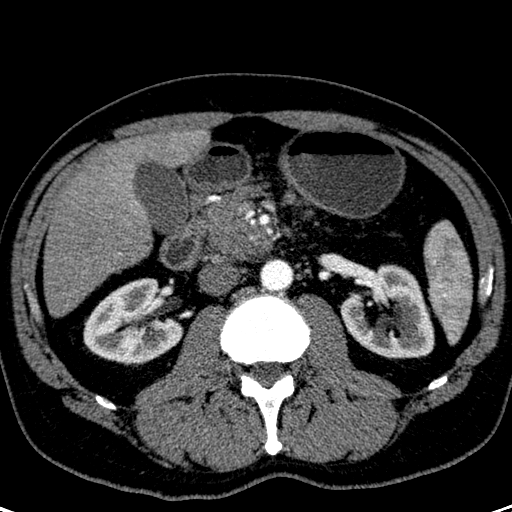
Contrast-enhanced CT (arterial phase), axial slice, soft-tissue window (W 300, L 70), mean of 5 thin slices.
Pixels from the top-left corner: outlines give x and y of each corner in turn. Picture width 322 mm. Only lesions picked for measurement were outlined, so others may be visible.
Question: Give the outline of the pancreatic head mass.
Answer: <outline>234 196 247 200 246 223 251 229 266 235 270 242 270 252 259 257 236 258 214 245 208 238 206 223 212 206</outline>, 4.6 × 3.5 cm, averaging 55 HU.
Tissue diagnosis of the pancreatic head mass: pancreatic ductal adenocarcinoma.